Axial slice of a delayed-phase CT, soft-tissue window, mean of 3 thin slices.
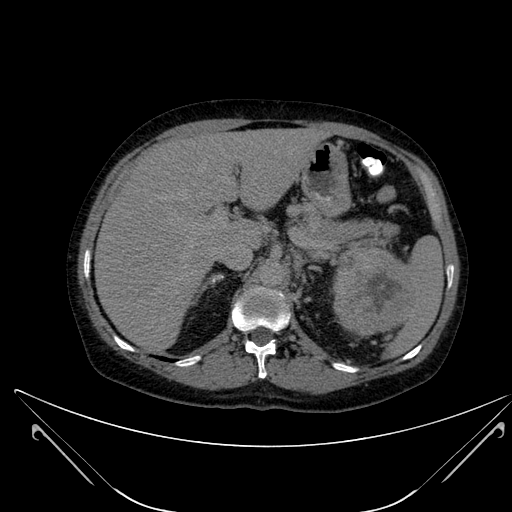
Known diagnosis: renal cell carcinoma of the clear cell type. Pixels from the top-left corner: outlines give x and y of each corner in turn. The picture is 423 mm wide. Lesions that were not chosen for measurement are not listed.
FINDINGS: A tumor in the left kidney is seen (7.8 cm in long axis); <outline>363 246 377 246 391 251 410 269 415 308 412 316 404 324 362 336 347 330 339 320 333 304 333 285 337 265 343 253</outline>.